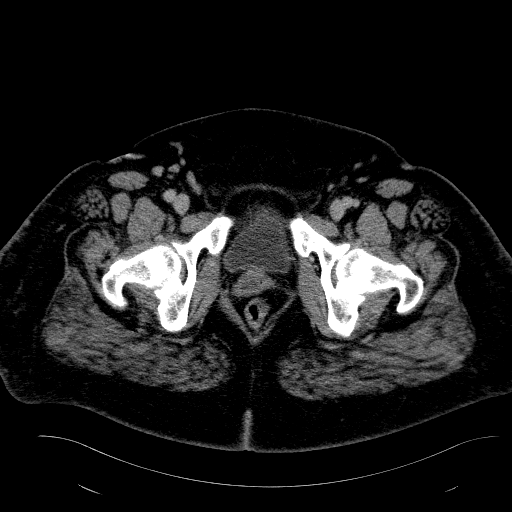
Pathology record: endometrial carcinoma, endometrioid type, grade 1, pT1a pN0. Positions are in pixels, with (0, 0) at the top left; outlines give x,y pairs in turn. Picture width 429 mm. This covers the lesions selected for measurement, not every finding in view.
Outlined region in the uterus: 24 × 12 mm, about 30 HU; outline (252,276,258,276,263,280,263,286,252,291,240,292,237,289,240,283).
CT, axial slice, soft-tissue window (W 300, L 70).